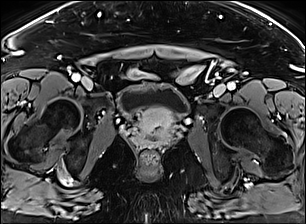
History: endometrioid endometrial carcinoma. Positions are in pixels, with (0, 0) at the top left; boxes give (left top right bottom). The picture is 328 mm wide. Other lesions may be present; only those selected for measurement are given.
FINDINGS: Edge of the uterine tumor: 2.4 cm in long axis; box (146 115 167 136).
Axial slice of a post-contrast fat-suppressed T1-weighted MRI.